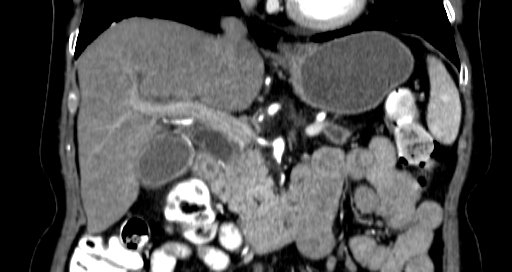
TECHNIQUE: Coronal reformat of a contrast-enhanced CT (arterial phase), soft-tissue window (W 300, L 70).
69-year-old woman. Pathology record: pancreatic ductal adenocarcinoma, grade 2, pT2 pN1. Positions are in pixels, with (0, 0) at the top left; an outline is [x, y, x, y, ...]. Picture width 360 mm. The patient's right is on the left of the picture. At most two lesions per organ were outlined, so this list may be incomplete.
FINDINGS: A mass in the head of the pancreas is seen (28 × 20 mm, averaging 80 HU); outline [225, 153, 243, 153, 245, 163, 233, 164, 246, 165, 252, 169, 246, 174, 244, 179, 221, 179, 220, 174, 224, 169, 225, 164, 219, 163, 215, 155].